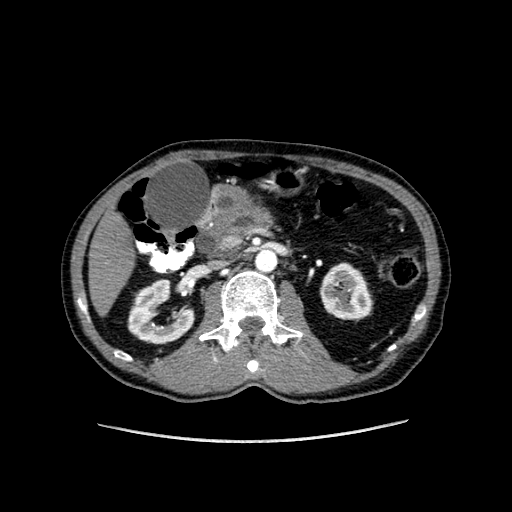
Picture 1: Arterial-phase CT, axial slice, soft-tissue window.
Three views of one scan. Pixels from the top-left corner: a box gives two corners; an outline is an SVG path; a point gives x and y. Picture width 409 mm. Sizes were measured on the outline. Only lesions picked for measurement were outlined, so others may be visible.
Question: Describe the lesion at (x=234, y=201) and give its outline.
Answer: Mass in the pancreas, 33 mm in long axis; outline M228 184L247 191L251 201V208L248 213L232 221L226 222L217 218L216 198L219 186Z.
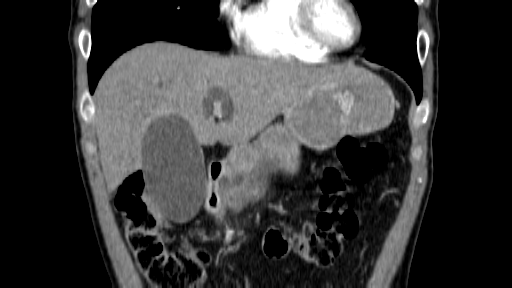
Picture 2: Arterial-phase CT, coronal reformat, soft-tissue window (W 350, L 50).
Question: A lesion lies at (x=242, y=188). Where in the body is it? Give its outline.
Answer: Mass in the pancreas, 52 × 28 mm; outline M251 170L273 171L265 177L254 180L245 198L248 202L218 204L215 183L224 175Z.
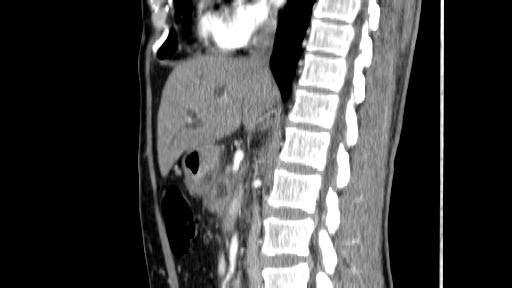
Picture 3: Arterial-phase CT, sagittal reformat, soft-tissue window.
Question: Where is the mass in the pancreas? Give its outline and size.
Answer: Outline M212 170H218L226 175L223 178L225 181L220 187L216 188L211 198L215 202L209 204H201L195 200L194 195L189 191V188L195 187L197 181L195 178H201Z, 32 × 23 mm.
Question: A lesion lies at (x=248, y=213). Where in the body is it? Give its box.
Answer: Edge of the pancreatic mass (part 1 of 2), 8 × 4 mm; box x1=242 y1=210 x2=251 y2=214.
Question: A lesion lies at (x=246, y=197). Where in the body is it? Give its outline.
Answer: Edge of the pancreatic mass (part 2 of 2), 13 mm in long axis; outline M244 193H248L251 198L250 207H246L243 204Z.
In three dimensions the mass in the pancreas is 36 × 30 × 28 mm (long axis, short axis, height), with a volume near 14 mL.